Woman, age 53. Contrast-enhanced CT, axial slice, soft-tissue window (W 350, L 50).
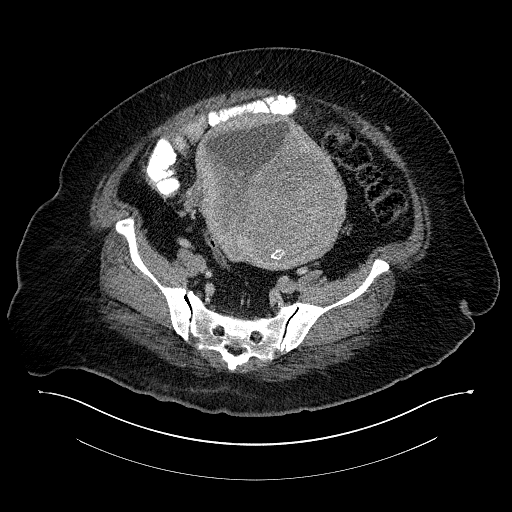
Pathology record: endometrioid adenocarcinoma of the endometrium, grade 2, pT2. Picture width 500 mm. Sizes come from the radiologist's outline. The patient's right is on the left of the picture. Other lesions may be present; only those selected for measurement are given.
The uterus with the tumor inside it is seen (164 × 138 mm, mean 60 HU).